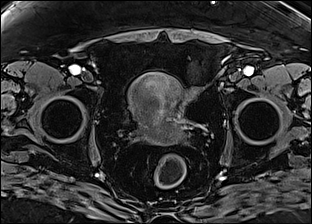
Picture 1: Fat-suppressed T1-weighted MRI, axial slice.
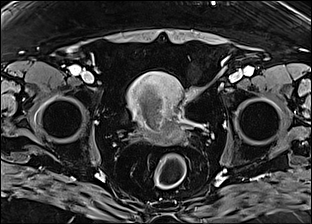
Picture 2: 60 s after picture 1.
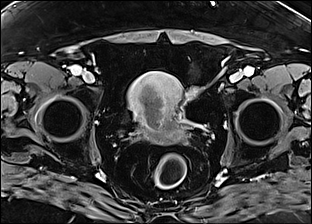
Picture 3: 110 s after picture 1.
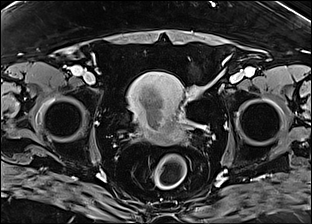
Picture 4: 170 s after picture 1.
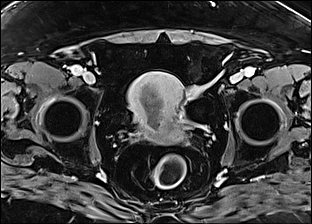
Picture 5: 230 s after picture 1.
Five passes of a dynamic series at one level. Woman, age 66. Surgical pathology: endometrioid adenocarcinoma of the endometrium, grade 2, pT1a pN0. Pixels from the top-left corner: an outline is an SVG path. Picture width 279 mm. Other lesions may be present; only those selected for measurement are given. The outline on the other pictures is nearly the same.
Uterus (wall and tumor together): 5.7 cm in long axis; outline M148 72H162L181 81L183 88L171 121L164 132L158 134L151 133L138 123L128 101V91L131 82Z.
Signal of the uterus (wall and tumor together), relative to picture 1: 1.5× on picture 2, 1.6× on picture 3, 1.6× on picture 4 and 1.6× on picture 5.